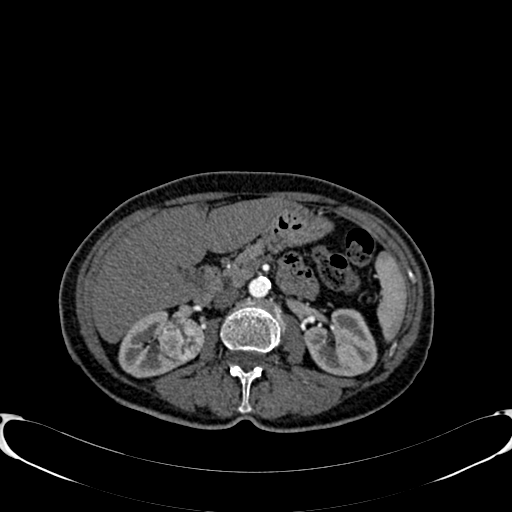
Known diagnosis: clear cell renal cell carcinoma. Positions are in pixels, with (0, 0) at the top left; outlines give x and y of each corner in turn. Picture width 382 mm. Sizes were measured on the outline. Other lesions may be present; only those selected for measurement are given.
Selected for measurement:
- Right renal mass: 35 mm in long axis; <outline>171 320 189 320 196 323 201 331 202 340 193 355 187 358 176 359 164 356 158 348 159 333 162 327</outline>
Axial slice of a contrast-enhanced CT (arterial phase), soft-tissue window.